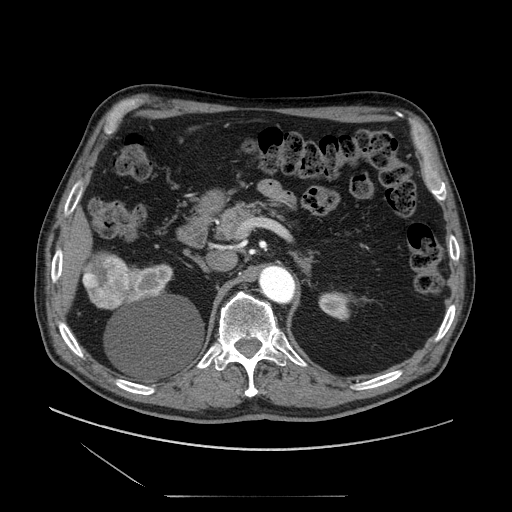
Axial slice of an arterial-phase CT, soft-tissue window (W 400, L 50).
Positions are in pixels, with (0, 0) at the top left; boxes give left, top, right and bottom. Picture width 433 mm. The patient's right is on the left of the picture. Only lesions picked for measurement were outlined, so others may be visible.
[{"finding": "mass in the right kidney", "details": "50 × 40 mm", "box": "<box>82 251 130 308</box>"}, {"finding": "lesion in the left adrenal gland", "details": "20 × 10 mm", "box": "<box>296 258 311 276</box>"}]
Tissue diagnosis of the mass in the right kidney: renal cell carcinoma of the clear cell type.